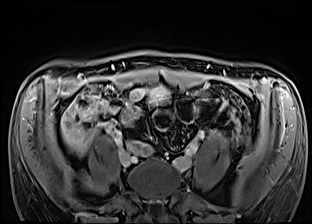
Post-contrast fat-suppressed T1-weighted MRI, oblique axial slice.
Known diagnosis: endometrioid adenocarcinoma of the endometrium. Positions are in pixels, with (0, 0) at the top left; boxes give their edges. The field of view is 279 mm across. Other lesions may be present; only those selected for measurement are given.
The picture shows the outer part of the uterus, 21 × 17 mm; box (left=149, top=85, right=171, bottom=105).